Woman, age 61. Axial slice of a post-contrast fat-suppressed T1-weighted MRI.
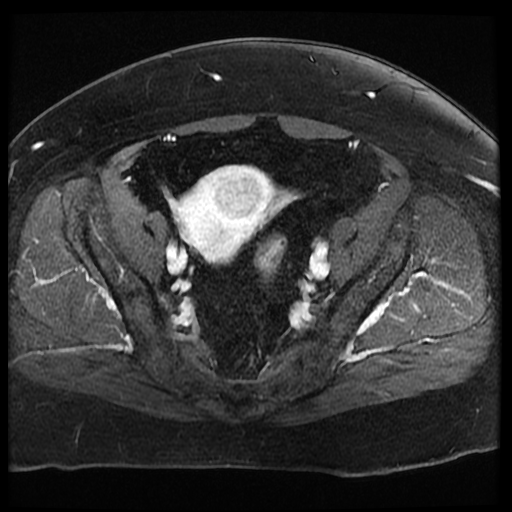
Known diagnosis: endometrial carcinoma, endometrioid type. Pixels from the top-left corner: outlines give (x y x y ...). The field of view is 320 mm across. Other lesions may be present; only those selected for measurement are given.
FINDINGS: A tumor in the uterus is seen (36 × 32 mm); outline (233 170 255 172 263 183 263 202 252 217 240 221 222 218 208 196 208 188 211 181 219 175).